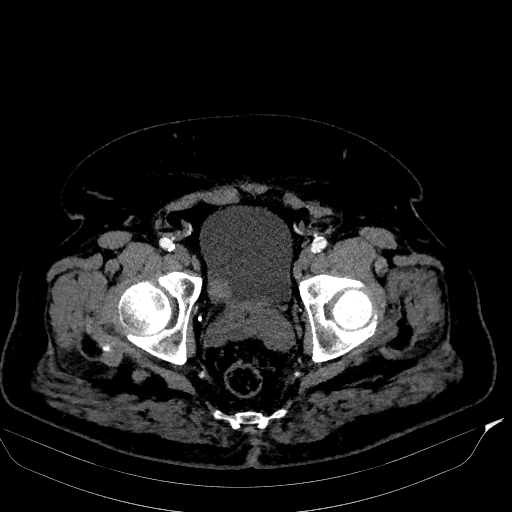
Picture 1: Contrast-enhanced CT (arterial phase), axial slice, soft-tissue window (W 300, L 70).
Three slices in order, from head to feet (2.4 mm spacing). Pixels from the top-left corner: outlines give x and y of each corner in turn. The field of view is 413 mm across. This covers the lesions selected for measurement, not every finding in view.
[{"finding": "lesion in the urinary bladder", "details": "21 × 20 mm, mean 40 HU", "outline": "<outline>214 279 226 280 231 288 230 298 220 301 212 301 208 291 208 285 210 281</outline>"}]
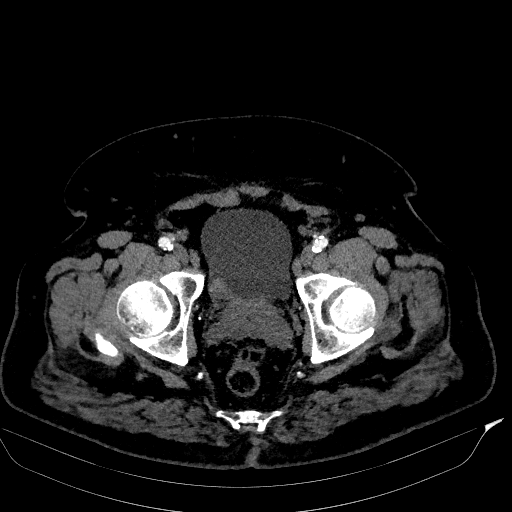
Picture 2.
[{"finding": "lesion in the urinary bladder", "details": "17 × 16 mm, mean 35 HU", "outline": "<outline>220 278 226 281 228 290 224 296 217 297 211 295 210 286 214 279</outline>"}]
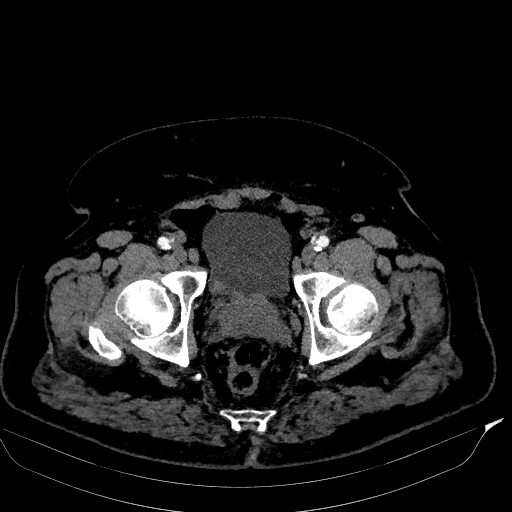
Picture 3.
[{"finding": "outer part of the lesion in the urinary bladder", "details": "12 × 11 mm", "outline": "<outline>218 280 223 281 225 287 223 292 213 293 211 288 213 282</outline>"}]